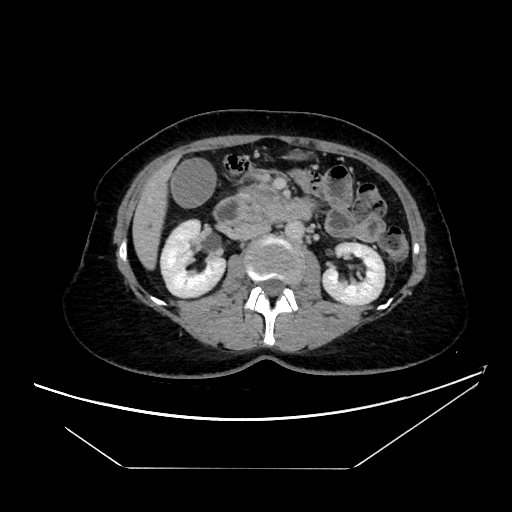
Picture 1: Axial slice of a venous-phase CT, soft-tissue window (W 350, L 50).
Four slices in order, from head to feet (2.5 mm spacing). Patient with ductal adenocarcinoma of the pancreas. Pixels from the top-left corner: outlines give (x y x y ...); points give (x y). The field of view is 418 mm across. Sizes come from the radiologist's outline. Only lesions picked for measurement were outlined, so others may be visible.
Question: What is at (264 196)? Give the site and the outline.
Answer: Edge of the pancreatic head mass, 27 × 14 mm; outline (258 185 279 197 280 202 275 207 260 204 250 197 250 189).
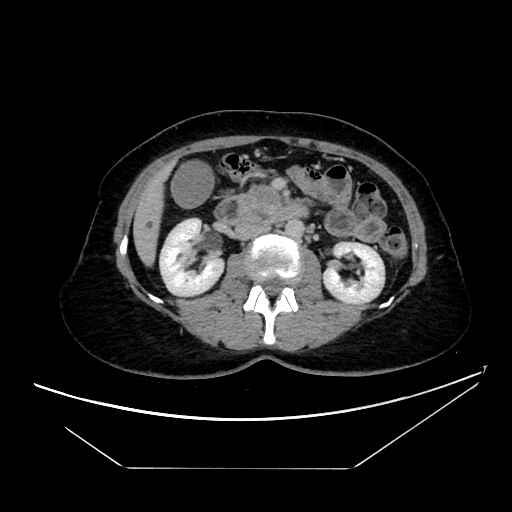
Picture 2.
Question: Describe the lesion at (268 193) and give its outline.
Answer: Edge of the pancreatic head mass, 27 mm in long axis; outline (254 185 262 185 279 197 278 204 271 205 253 197 249 193 250 187).
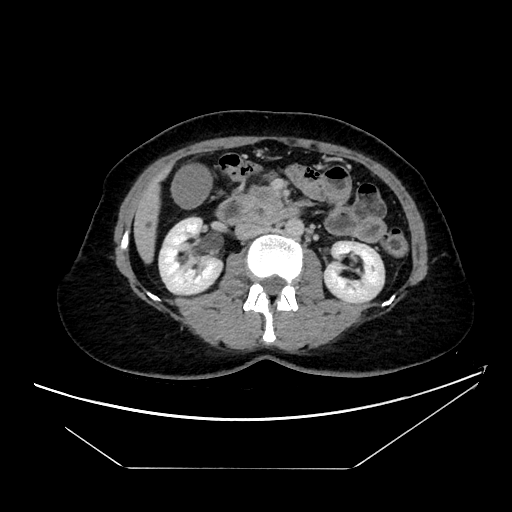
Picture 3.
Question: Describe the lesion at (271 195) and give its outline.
Answer: Edge of the pancreatic head mass, 27 mm in long axis; outline (253 186 270 187 278 194 279 200 276 205 271 205 251 195 249 189).
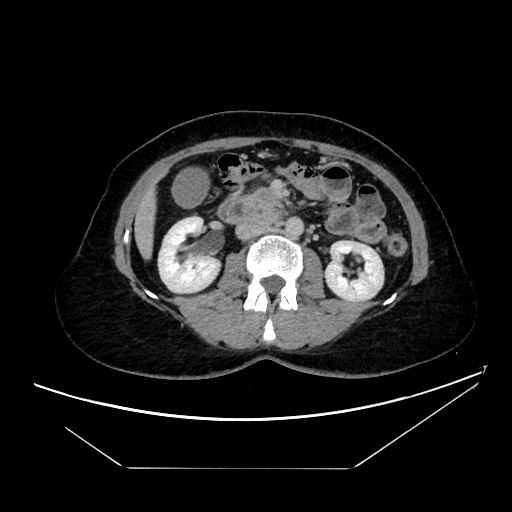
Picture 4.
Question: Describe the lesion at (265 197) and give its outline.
Answer: Edge of the pancreatic head mass, 19 mm in long axis; outline (260 188 269 188 271 189 277 196 276 202 274 204 270 204 256 198 256 190).